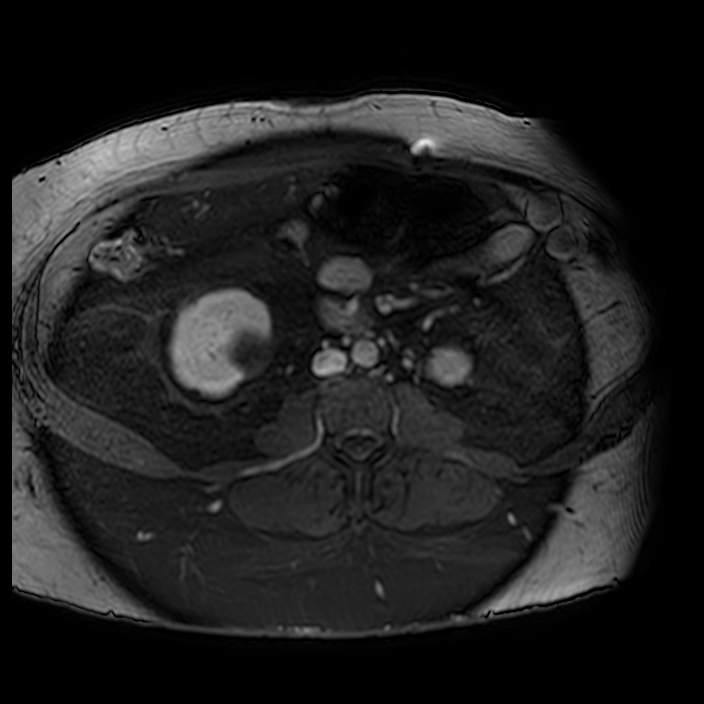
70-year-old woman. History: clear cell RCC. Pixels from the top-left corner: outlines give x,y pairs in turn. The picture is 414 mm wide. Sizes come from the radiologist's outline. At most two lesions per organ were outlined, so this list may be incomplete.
- Edge of the mass in the left kidney: 2.5 × 2.3 cm; outline (441,346,455,347,463,350,469,358,469,369,467,375,462,379,457,382,444,384,436,381,432,376,429,371,428,359,432,351)
Post-contrast fat-suppressed T1-weighted MRI, axial slice.